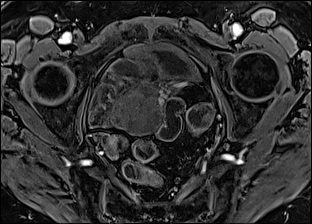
Picture 1: Oblique axial slice of a post-contrast fat-suppressed T1-weighted MRI.
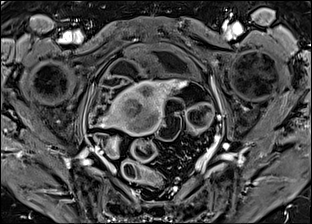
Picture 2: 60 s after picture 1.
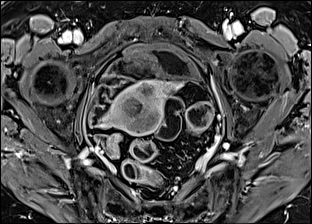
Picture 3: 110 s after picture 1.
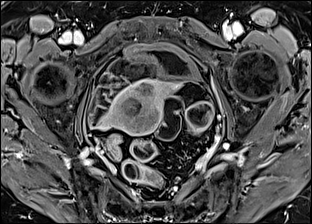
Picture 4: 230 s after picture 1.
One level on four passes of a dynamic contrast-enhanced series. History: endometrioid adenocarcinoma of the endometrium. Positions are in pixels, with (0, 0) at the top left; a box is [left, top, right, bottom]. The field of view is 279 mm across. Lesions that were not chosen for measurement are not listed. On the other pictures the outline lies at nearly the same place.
FINDINGS: The picture shows the uterus (wall and tumor together), 62 mm in long axis; box [108, 80, 168, 135].
Compared with picture 1, the uterus (wall and tumor together) has a signal of 2.2× on picture 2, 2.2× on picture 3 and 2.2× on picture 4.